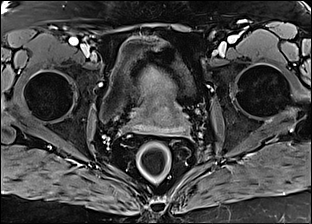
Picture 1: Post-contrast fat-suppressed T1-weighted MRI, axial slice.
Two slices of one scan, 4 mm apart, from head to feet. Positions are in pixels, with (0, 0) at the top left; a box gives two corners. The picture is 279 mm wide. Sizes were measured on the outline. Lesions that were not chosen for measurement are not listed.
The uterus (wall and tumor together) is seen (63 × 36 mm); box x1=138 y1=63 x2=181 y2=128.
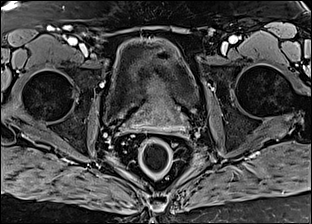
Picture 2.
Uterus: 51 × 28 mm; box x1=145 y1=72 x2=178 y2=125.
Tissue diagnosis of the tumor in the uterus: endometrial carcinoma, endometrioid type.